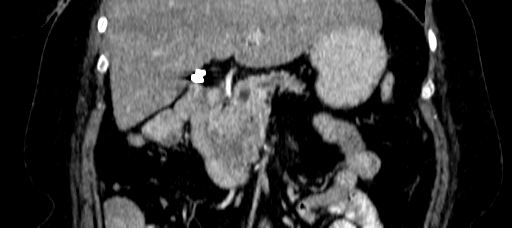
TECHNIQUE: Coronal reformat of an arterial-phase CT, soft-tissue window (W 300, L 70).
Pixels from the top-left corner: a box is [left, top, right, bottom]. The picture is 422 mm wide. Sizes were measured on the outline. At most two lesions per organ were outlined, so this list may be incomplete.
FINDINGS: The picture shows a tumor in the head of the pancreas, 43 mm in long axis, about 70 HU; box [210, 122, 252, 170].
IMPRESSION: The tumor in the head of the pancreas proved to be ductal adenocarcinoma of the pancreas.